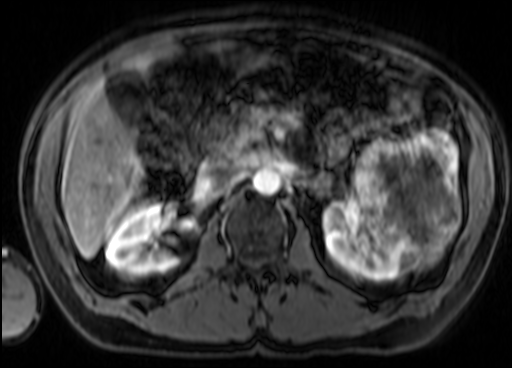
Picture 1: Axial slice of a post-contrast fat-suppressed T1-weighted MRI.
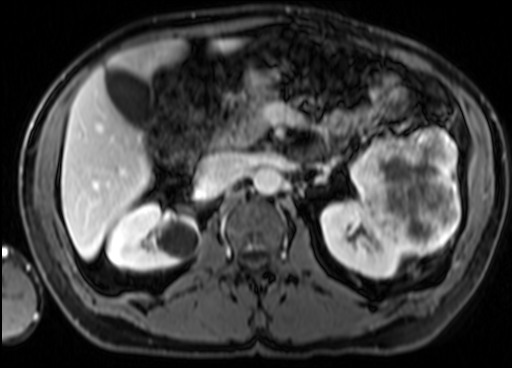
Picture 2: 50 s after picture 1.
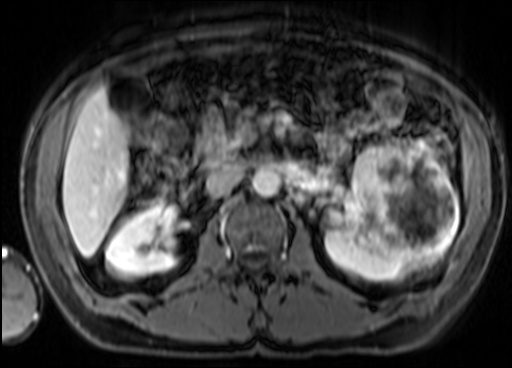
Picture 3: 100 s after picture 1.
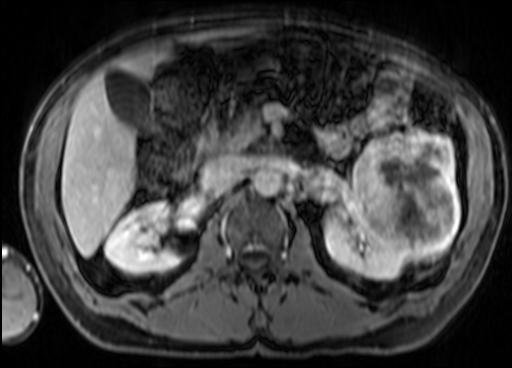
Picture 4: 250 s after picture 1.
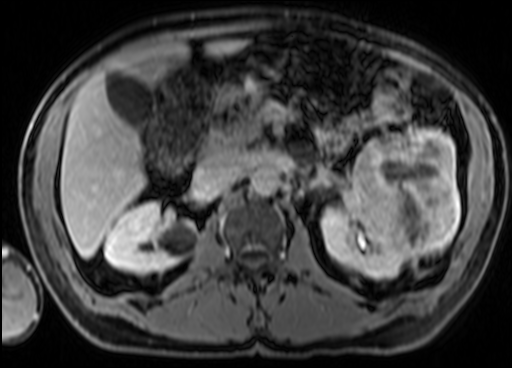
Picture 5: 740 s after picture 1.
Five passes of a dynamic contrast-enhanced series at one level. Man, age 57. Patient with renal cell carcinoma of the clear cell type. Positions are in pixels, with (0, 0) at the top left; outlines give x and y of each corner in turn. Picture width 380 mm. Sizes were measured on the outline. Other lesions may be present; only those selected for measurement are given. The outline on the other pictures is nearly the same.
A tumor in the left kidney is seen (10.2 × 8.3 cm); <outline>410 126 441 127 451 135 455 152 458 183 457 224 449 243 420 255 394 256 376 241 353 204 356 158 360 148 372 135 400 131</outline>.